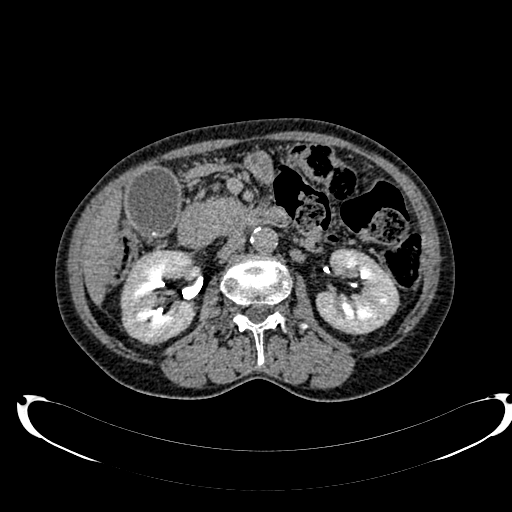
Picture 1: Contrast-enhanced CT, axial slice, soft-tissue window (W 350, L 50).
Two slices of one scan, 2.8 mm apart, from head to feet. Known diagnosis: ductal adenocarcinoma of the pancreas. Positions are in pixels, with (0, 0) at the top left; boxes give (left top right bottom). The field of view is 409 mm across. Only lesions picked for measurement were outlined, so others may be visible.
[{"finding": "pancreatic head mass", "details": "22 mm in long axis, averaging 75 HU", "box": "(220 197 244 220)"}]
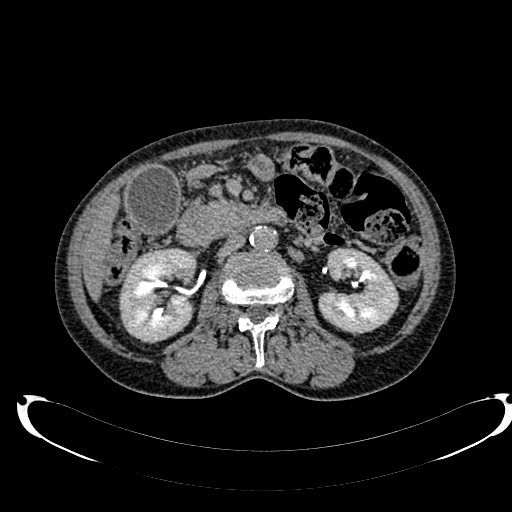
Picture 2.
[{"finding": "pancreatic head mass", "details": "21 mm in long axis, about 65 HU", "box": "(226 202 250 221)"}]